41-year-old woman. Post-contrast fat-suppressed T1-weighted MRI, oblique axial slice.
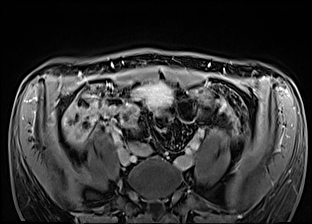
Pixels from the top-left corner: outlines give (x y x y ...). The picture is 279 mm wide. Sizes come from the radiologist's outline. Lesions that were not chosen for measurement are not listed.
The edge of the uterus is seen (2.6 × 2.4 cm); outline (156 83 162 83 171 87 173 93 173 98 171 102 167 107 162 109 155 109 150 108 147 105 145 99 145 94 146 89 151 85).